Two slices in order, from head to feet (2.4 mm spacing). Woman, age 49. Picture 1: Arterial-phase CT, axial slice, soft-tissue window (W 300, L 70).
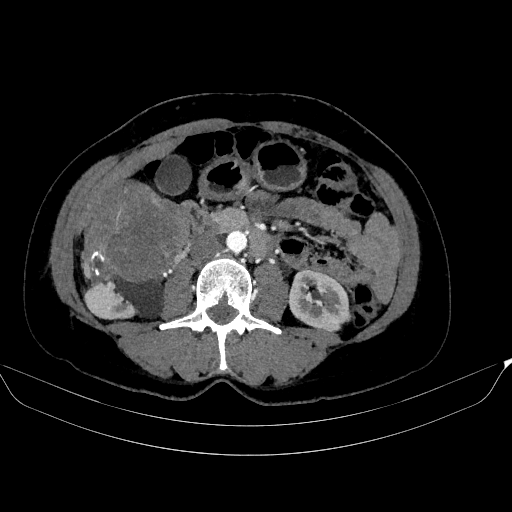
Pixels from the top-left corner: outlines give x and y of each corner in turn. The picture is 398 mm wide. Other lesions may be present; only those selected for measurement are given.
The outer part of the lesion in the right kidney is seen (2.5 cm in long axis); <outline>96 252 101 254 114 274 113 277 104 279 89 275 87 271 87 261 89 255</outline>. The picture shows a mass in the right kidney, 8.3 cm in long axis; <outline>120 180 137 180 147 185 162 198 182 206 188 215 188 234 180 254 167 269 147 280 131 281 121 277 105 257 86 246 84 239 86 221 94 203 105 189</outline>.
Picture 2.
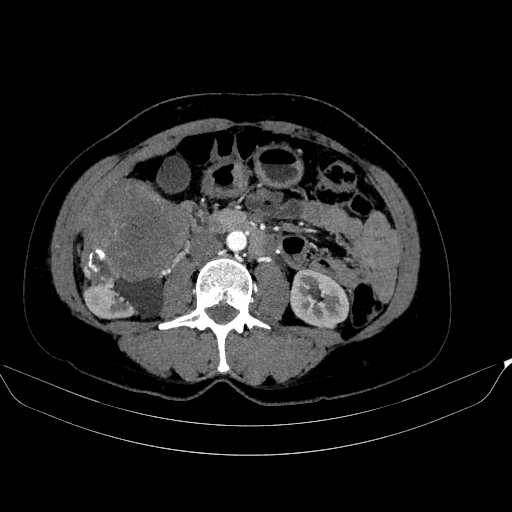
A lesion in the right kidney is seen (3.0 × 2.3 cm); <outline>96 249 102 251 117 271 118 278 110 281 93 280 88 278 85 274 83 267 86 255 91 251</outline>. A mass in the right kidney is seen (8.1 × 8.1 cm); <outline>121 179 135 179 146 183 179 206 187 222 187 234 173 261 156 274 136 281 125 279 108 254 88 243 85 237 87 215 96 197 112 182</outline>.
Tissue diagnosis of the mass in the right kidney: clear cell RCC.